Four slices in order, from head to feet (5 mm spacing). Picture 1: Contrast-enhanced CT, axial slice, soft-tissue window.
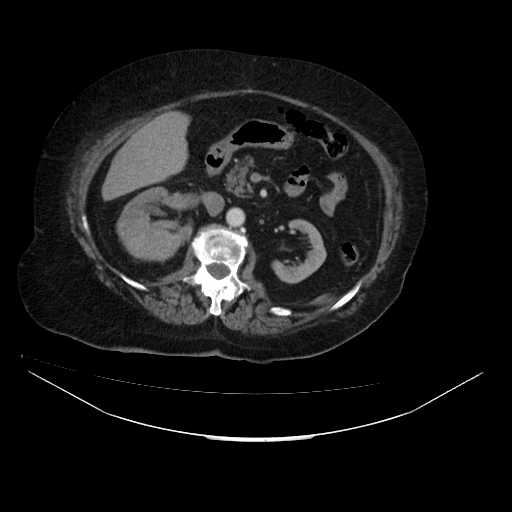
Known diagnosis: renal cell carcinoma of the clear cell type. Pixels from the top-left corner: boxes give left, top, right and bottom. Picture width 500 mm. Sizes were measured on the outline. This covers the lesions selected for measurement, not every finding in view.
The picture shows the outlined region in the right kidney, 63 mm in long axis; <box>117 209 175 260</box>. The picture shows the edge of the venous tumor thrombus, 28 mm in long axis; <box>165 193 192 208</box>.
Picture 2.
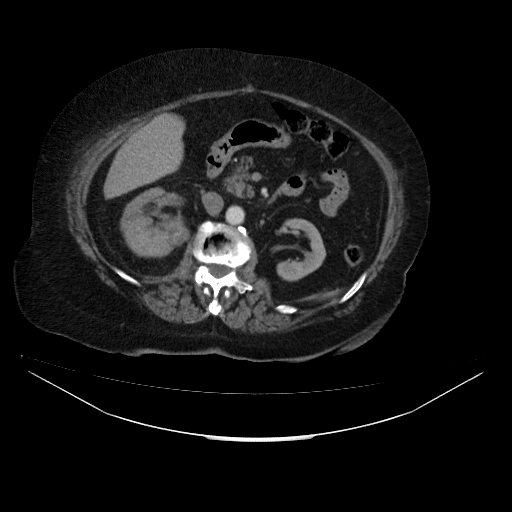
Edge of the outlined region in the right kidney: 54 × 35 mm; <box>122 215 169 256</box>. The picture shows the outer part of the venous tumor thrombus, 21 × 12 mm; <box>161 193 182 205</box>.
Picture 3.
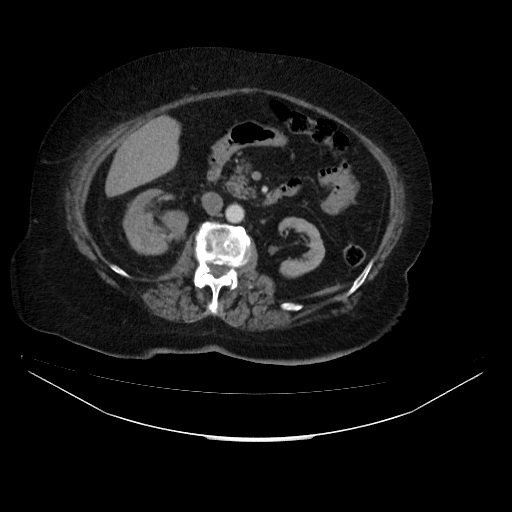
The picture shows the outer part of the outlined region in the right kidney, 51 mm in long axis; <box>123 213 168 254</box>.
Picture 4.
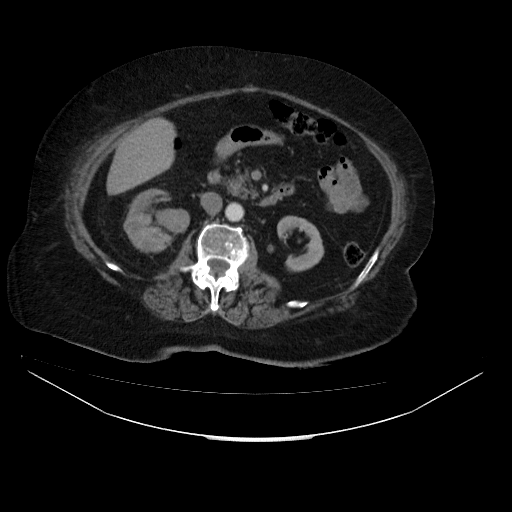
The picture shows the outer part of the outlined region in the right kidney, 50 × 34 mm; <box>123 214 172 251</box>.